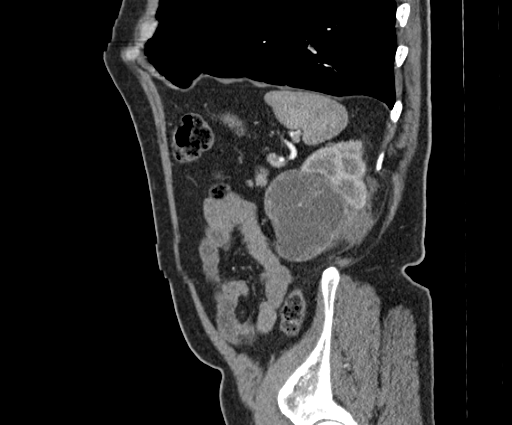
Arterial-phase CT, sagittal reformat, soft-tissue window (W 400, L 40).
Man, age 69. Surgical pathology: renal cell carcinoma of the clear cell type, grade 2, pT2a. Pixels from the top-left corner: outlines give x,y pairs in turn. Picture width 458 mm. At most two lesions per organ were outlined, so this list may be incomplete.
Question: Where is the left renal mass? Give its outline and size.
Answer: Outline (286,170,320,173,355,202,357,209,369,211,371,216,366,223,370,226,367,228,369,230,364,237,340,239,334,246,308,260,288,260,275,250,275,235,265,210,265,194,270,182), 9.9 × 8.3 cm, averaging 20 HU.